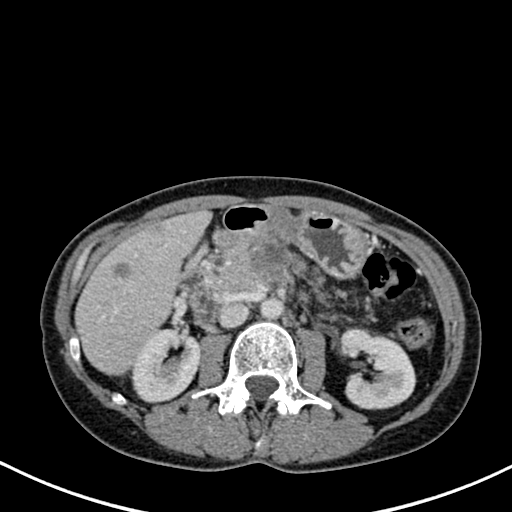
Picture 1: Contrast-enhanced CT, axial slice, soft-tissue window (W 350, L 50).
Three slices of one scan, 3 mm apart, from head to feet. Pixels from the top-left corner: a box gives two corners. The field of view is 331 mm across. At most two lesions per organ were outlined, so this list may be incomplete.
- Mass in the head of the pancreas: 30 mm in long axis, mean 50 HU; box x1=246 y1=235 x2=290 y2=277
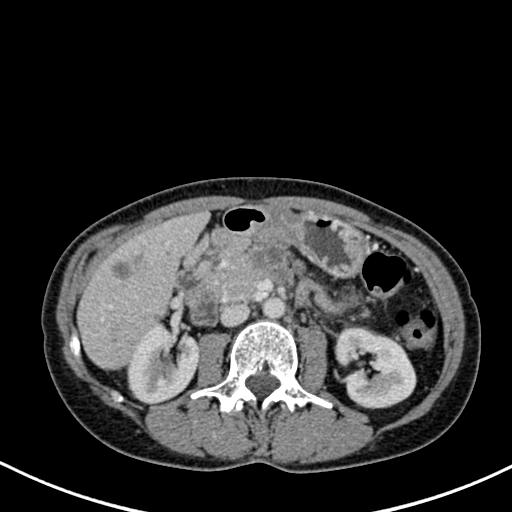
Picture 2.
- Mass in the head of the pancreas: 24 mm in long axis, averaging 50 HU; box x1=251 y1=240 x2=285 y2=271
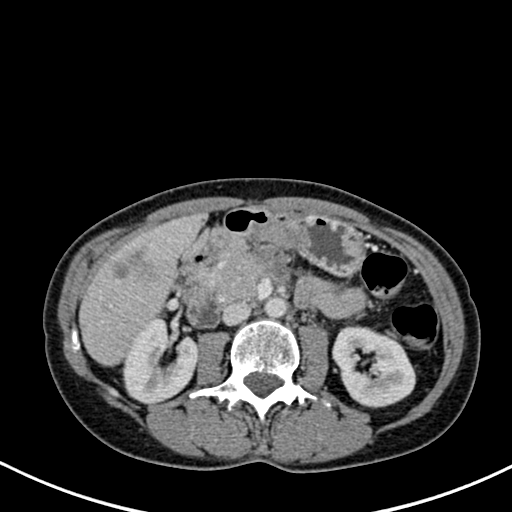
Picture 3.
- Outer part of the mass in the head of the pancreas: 18 × 14 mm; box x1=258 y1=244 x2=283 y2=264
Tissue diagnosis of the mass in the head of the pancreas: pancreatic ductal adenocarcinoma.